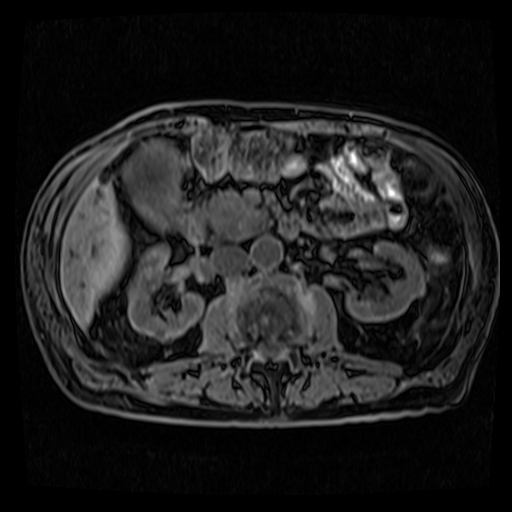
Picture 1: Fat-suppressed T1-weighted MRI, axial slice.
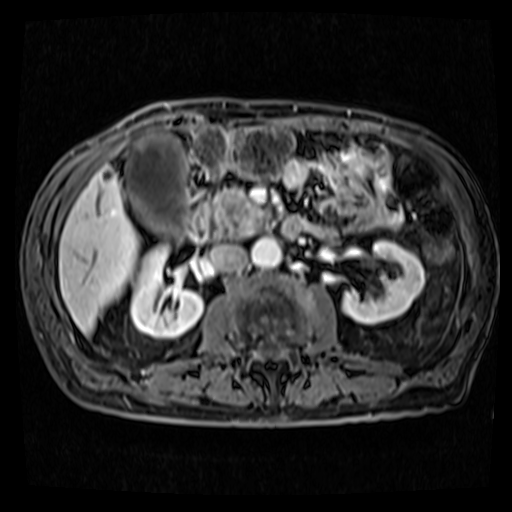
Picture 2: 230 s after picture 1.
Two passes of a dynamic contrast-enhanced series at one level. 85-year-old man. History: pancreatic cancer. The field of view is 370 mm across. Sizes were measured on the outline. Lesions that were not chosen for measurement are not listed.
- Pancreatic mass: 31 × 23 mm